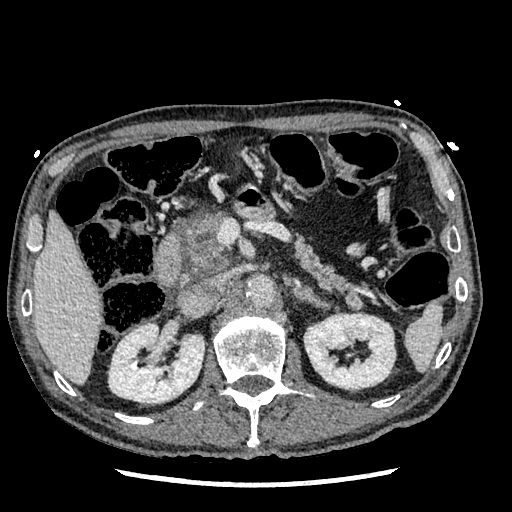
Picture 1: Venous-phase CT, axial slice, soft-tissue window.
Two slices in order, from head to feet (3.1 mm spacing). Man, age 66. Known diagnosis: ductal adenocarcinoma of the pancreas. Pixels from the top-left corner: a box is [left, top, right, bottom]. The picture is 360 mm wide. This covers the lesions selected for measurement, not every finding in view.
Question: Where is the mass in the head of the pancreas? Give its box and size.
Answer: Box [188, 216, 221, 259], 3.4 × 1.9 cm.
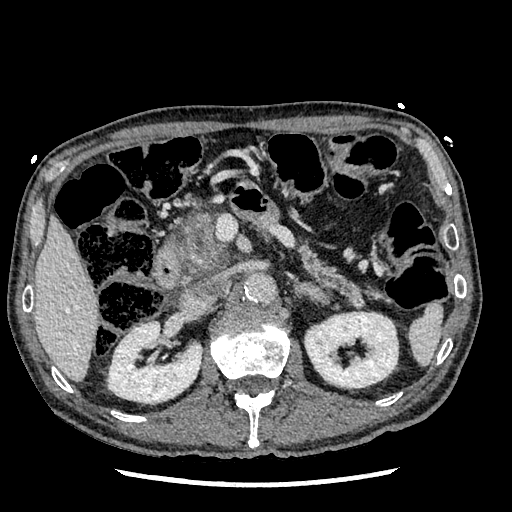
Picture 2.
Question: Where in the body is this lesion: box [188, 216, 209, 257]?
Answer: Mass in the head of the pancreas, 3.0 cm in long axis.